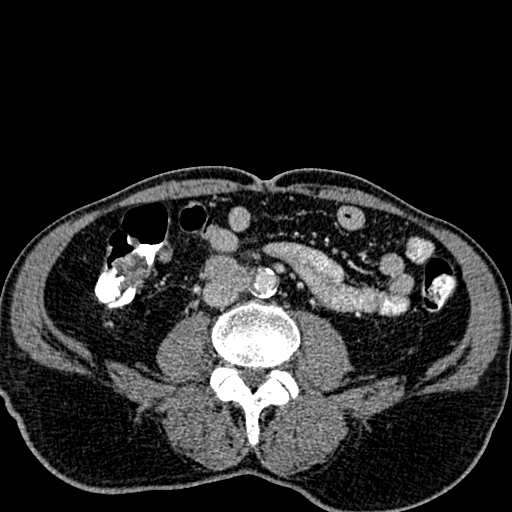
Picture 1: Axial slice of a venous-phase CT, soft-tissue window (W 360, L 60).
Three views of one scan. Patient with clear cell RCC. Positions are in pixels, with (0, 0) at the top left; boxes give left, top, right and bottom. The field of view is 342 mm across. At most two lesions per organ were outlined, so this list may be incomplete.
The picture shows a para-aortic lymph node (no. 1), 32 × 19 mm, mean 85 HU; <box>205 256 248 290</box>.
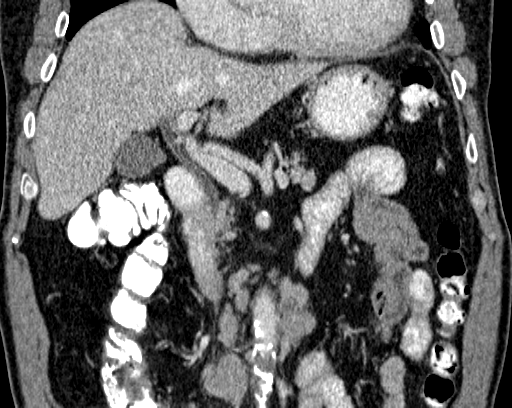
Picture 2: Coronal reformat of a venous-phase CT, soft-tissue window (W 360, L 60).
Para-aortic lymph node (no. 1): 29 mm in short axis, mean 80 HU; <box>204 354 247 403</box>. The picture shows a para-aortic lymph node (no. 2), 24 × 18 mm, averaging 80 HU; <box>281 311 316 337</box>.
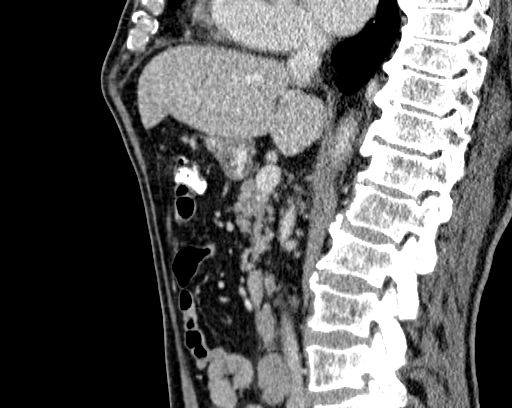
Picture 3: Venous-phase CT, sagittal reformat, soft-tissue window (W 360, L 60).
Para-aortic lymph node (no. 1): 22 mm in short axis, averaging 85 HU; <box>256 354 289 403</box>.
In three dimensions the para-aortic lymph node (no. 1) is 32 × 19 × 34 mm (long axis, short axis, height), with a volume near 10 mL.